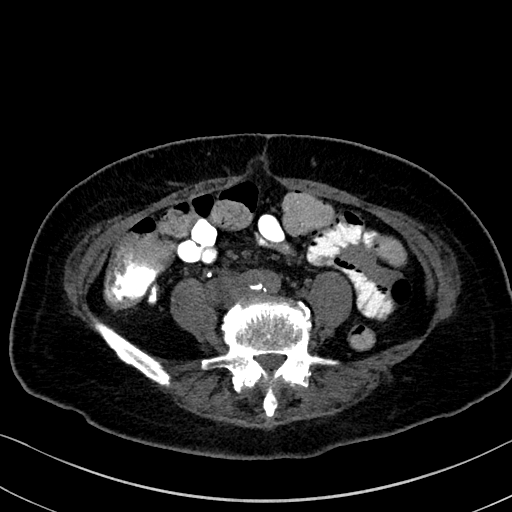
Picture 1: CT, axial slice, soft-tissue window.
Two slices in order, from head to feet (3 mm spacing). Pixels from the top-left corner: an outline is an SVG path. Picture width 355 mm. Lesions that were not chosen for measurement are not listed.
[{"finding": "right retroperitoneal lymph node", "details": "19 mm in short axis", "outline": "M224 272L235 273L238 277V281L231 296L225 301L218 304L212 305L207 303L204 292L205 282L209 279Z"}]
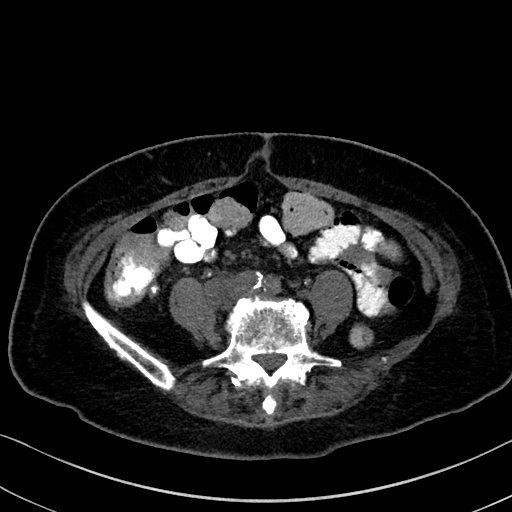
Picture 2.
[{"finding": "right retroperitoneal lymph node", "details": "23 × 19 mm", "outline": "M215 278H221L227 280L230 282V287L221 308L214 310L207 304L202 291V287L203 283L208 280Z"}]